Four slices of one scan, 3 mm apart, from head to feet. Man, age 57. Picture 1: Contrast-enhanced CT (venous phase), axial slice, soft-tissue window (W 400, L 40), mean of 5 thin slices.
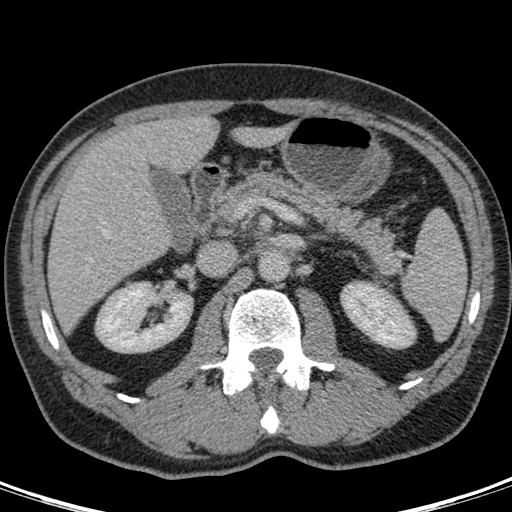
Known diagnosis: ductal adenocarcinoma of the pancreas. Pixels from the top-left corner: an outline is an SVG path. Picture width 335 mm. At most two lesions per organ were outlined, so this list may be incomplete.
The outer part of the mass in the head of the pancreas is seen (28 × 22 mm); outline M240 183L247 184L251 189V197L246 211L234 220L221 219L216 214L214 207V200L217 193Z.
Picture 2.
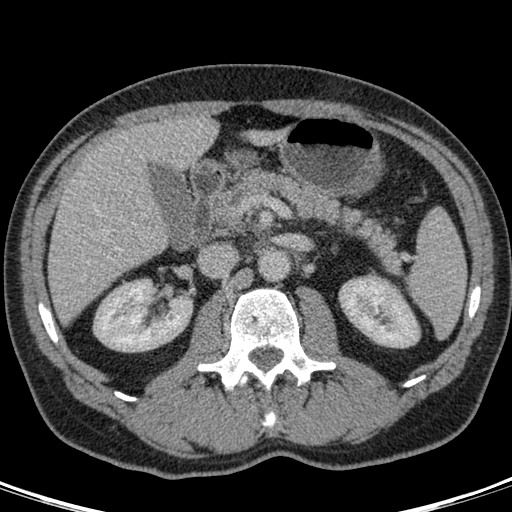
The picture shows the edge of the mass in the head of the pancreas, 32 × 21 mm; outline M239 182L246 183L249 187V192L245 202L244 213L241 219L230 226L222 225L215 221L213 215V207L219 194L223 190Z.
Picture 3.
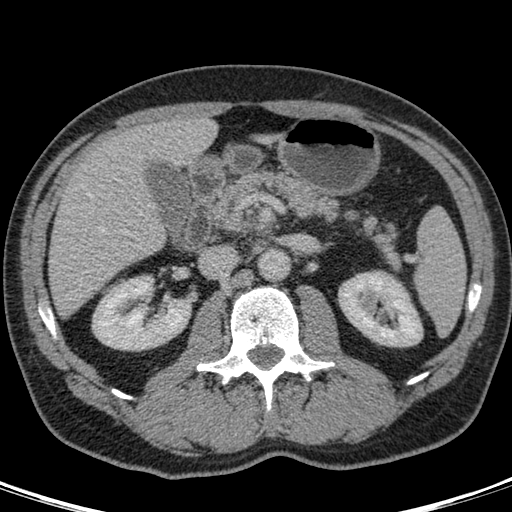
Edge of the mass in the head of the pancreas: 32 × 19 mm; outline M243 184L246 187V192L241 201V219L235 226L225 228L217 219L215 209L216 202L224 189L233 185Z.
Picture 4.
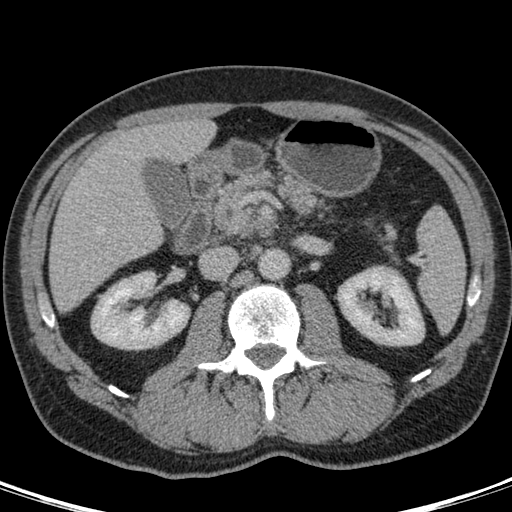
Mass in the head of the pancreas: 34 mm in long axis, about 65 HU; outline M238 184L247 187V192L241 200V208L249 217V225L241 233L230 234L216 224L215 205L229 187Z.